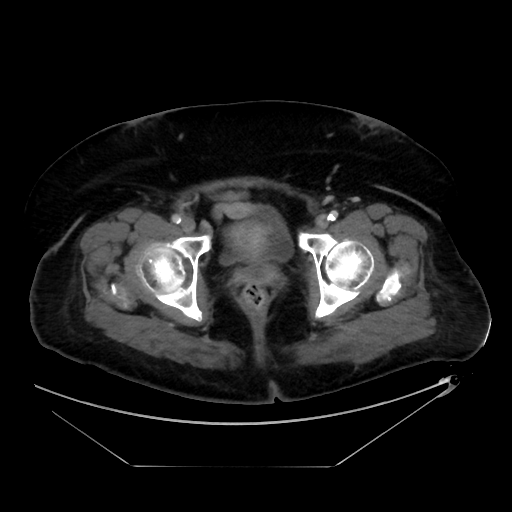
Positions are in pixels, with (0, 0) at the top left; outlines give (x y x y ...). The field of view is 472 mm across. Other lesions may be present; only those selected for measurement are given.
The region outlined for the tumor in the uterus is seen (22 × 20 mm); outline (247 226 255 226 258 233 257 243 251 249 240 243 237 237 238 230).
Tissue diagnosis of the tumor in the uterus: endometrioid endometrial carcinoma.
Axial slice of a contrast-enhanced CT, soft-tissue window.